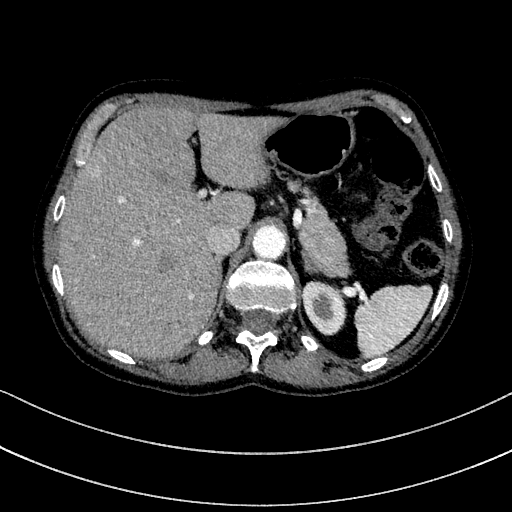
Picture 1: Contrast-enhanced CT, axial slice, soft-tissue window.
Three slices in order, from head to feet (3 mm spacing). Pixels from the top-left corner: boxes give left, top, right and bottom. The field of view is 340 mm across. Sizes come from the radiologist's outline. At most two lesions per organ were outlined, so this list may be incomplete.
FINDINGS: The picture shows a hepatic lesion, 1.1 cm in long axis; <box>87 164 101 177</box>.
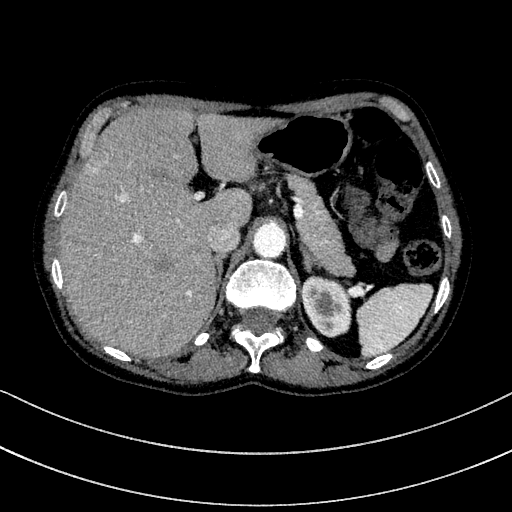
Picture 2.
FINDINGS: Hepatic lesion: 1.4 × 1.1 cm; <box>84 158 101 173</box>.
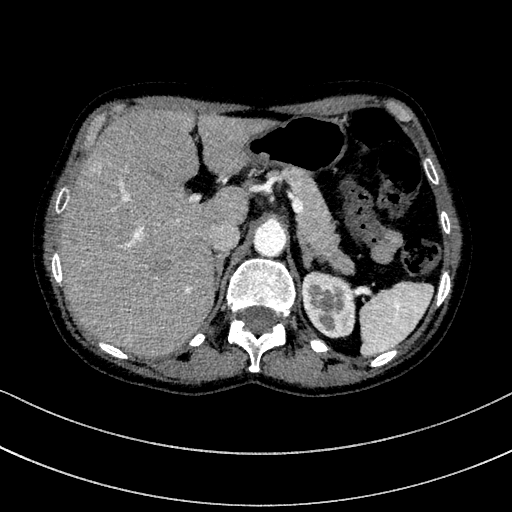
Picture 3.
FINDINGS: A hepatic lesion is seen (1.1 × 0.9 cm); <box>87 160 103 173</box>.